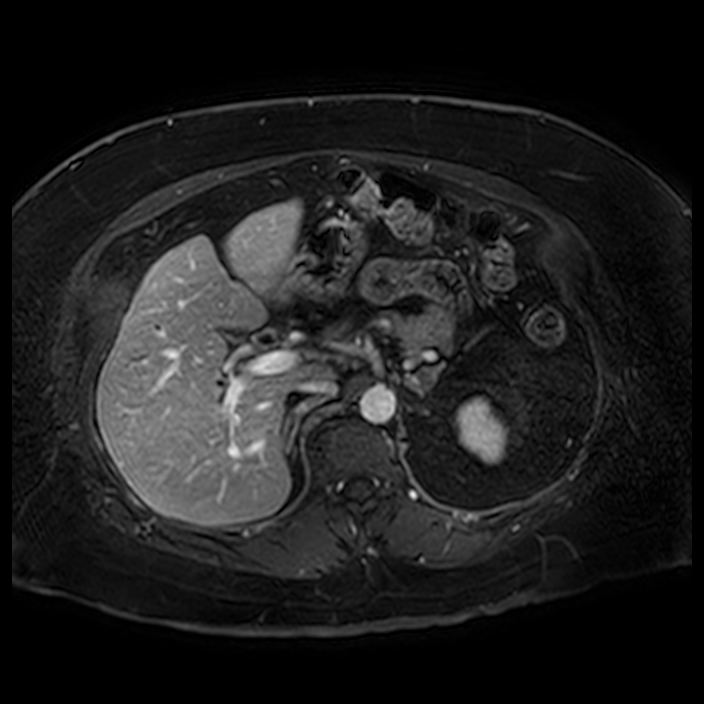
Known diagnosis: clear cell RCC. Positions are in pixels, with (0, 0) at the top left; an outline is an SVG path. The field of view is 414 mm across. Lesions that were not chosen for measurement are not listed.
FINDINGS: The picture shows the edge of the lesion in the left adrenal gland, 1.5 cm in long axis; outline M424 366H427L432 367L435 372V379L430 388L426 390H422L420 388L417 372L420 368Z.
Post-contrast fat-suppressed T1-weighted MRI, axial slice.